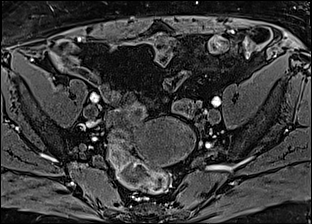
Picture 1: Axial slice of a post-contrast fat-suppressed T1-weighted MRI.
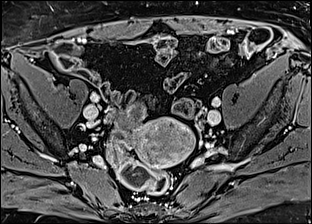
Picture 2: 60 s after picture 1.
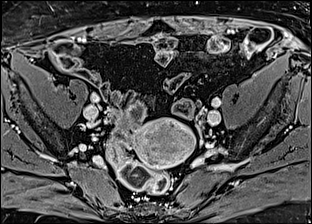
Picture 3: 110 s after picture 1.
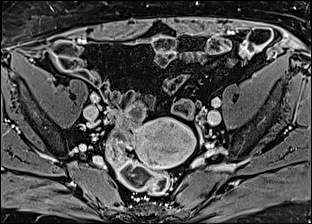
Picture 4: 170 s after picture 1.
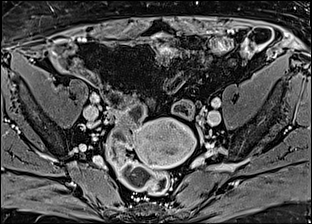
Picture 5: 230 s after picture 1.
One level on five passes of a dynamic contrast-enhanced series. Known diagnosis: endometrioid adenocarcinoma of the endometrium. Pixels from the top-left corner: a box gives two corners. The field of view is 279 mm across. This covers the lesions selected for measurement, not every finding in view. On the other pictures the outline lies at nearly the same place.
FINDINGS: The picture shows the tumor-bearing uterus, 57 × 46 mm; box x1=133 y1=117 x2=196 y2=168.
Compared with picture 1, the tumor-bearing uterus has a signal of 1.8× on picture 2, 1.9× on picture 3, 2.0× on picture 4 and 2.0× on picture 5.